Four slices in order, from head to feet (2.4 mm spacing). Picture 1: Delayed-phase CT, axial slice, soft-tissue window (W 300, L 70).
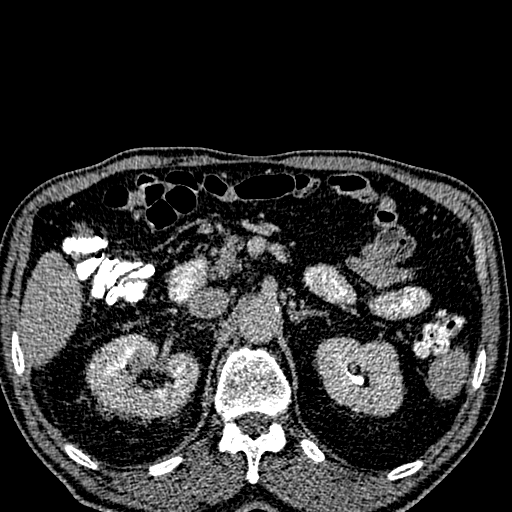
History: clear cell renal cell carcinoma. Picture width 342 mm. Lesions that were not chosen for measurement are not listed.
The picture shows the edge of the outlined region in the right kidney, 28 × 11 mm.
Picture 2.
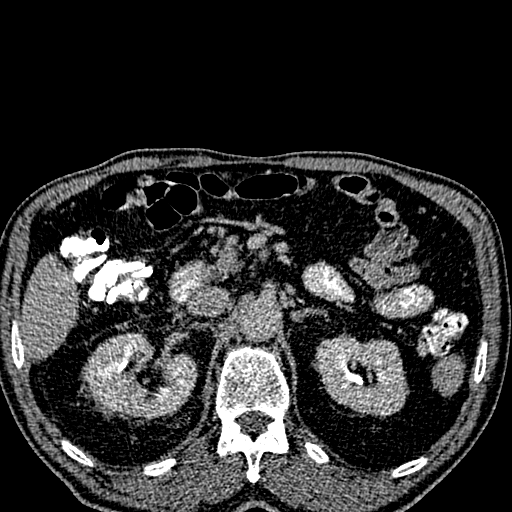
Edge of the outlined region in the right kidney: 30 × 13 mm.
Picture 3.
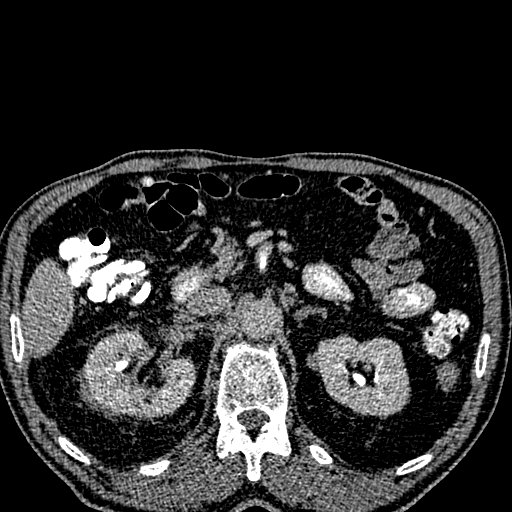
Edge of the outlined region in the right kidney: 38 × 18 mm.
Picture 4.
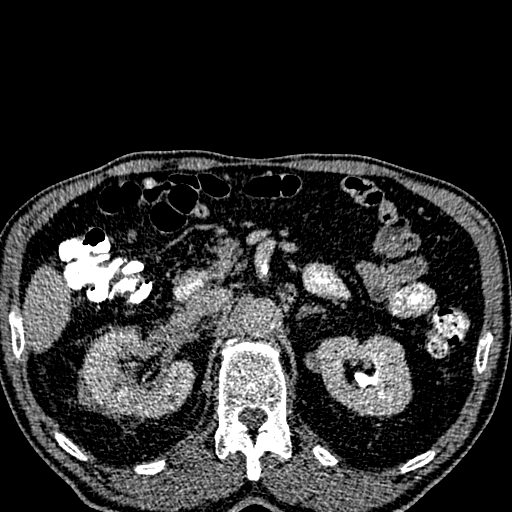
Outlined region in the right kidney (part 1 of 2): 30 × 17 mm. The picture shows the outlined region in the right kidney (part 2 of 2), 63 mm in long axis, mean 85 HU.